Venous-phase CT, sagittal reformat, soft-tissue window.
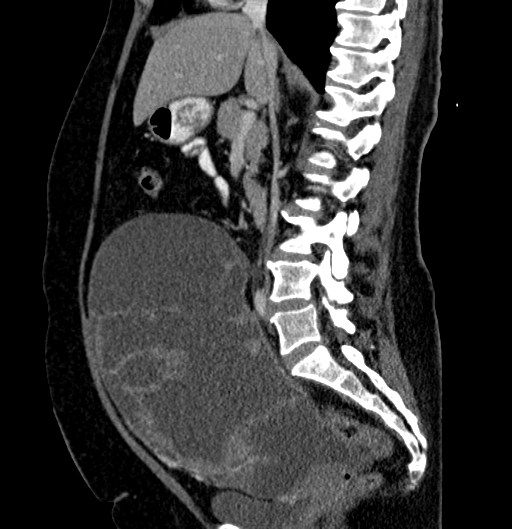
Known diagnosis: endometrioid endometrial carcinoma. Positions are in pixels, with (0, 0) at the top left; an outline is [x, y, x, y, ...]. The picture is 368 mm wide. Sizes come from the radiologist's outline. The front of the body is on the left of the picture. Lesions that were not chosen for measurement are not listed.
FINDINGS: The picture shows the tumor-bearing uterus, 25.4 × 13.4 cm; outline [145, 214, 190, 214, 221, 227, 235, 242, 248, 269, 244, 291, 273, 355, 285, 372, 303, 387, 326, 420, 324, 426, 328, 427, 330, 433, 345, 443, 366, 448, 361, 451, 368, 458, 368, 468, 356, 472, 347, 486, 350, 489, 344, 490, 340, 500, 319, 513, 303, 513, 303, 510, 293, 504, 272, 502, 244, 493, 241, 489, 207, 486, 194, 478, 191, 472, 171, 467, 133, 432, 104, 385, 88, 332, 87, 292, 90, 270, 101, 242, 116, 228].